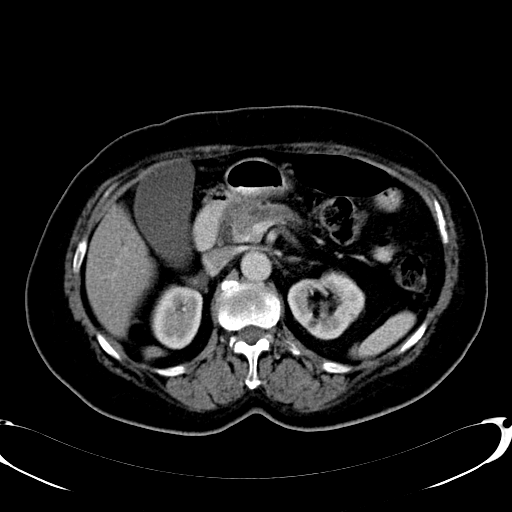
TECHNIQUE: Contrast-enhanced CT, axial slice, soft-tissue window (W 300, L 70).
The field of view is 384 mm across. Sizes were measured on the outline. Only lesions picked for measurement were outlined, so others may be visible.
FINDINGS: The picture shows a mass in the head of the pancreas, 36 mm in long axis, about 55 HU.
IMPRESSION: Pathology of the mass in the head of the pancreas: pancreatic ductal adenocarcinoma.